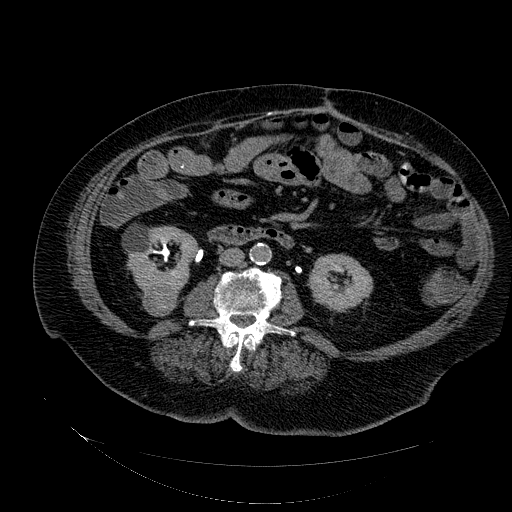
Picture 1: Axial slice of a contrast-enhanced CT (delayed phase), soft-tissue window (W 400, L 90), mean of 5 thin slices.
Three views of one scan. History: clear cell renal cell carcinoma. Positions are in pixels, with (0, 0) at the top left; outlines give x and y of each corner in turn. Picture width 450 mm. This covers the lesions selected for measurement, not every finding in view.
Tumor in the right kidney: 33 mm in long axis, averaging 75 HU; <outline>159 281 166 281 172 284 176 289 177 301 170 313 162 316 155 316 145 310 142 303 142 296 148 285</outline>.
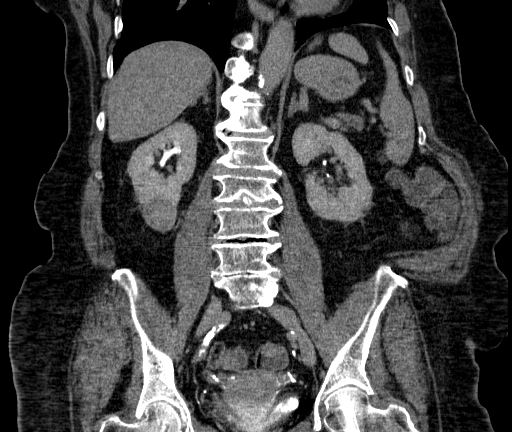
Picture 2: Coronal reformat of a contrast-enhanced CT (delayed phase), soft-tissue window (W 400, L 90).
The picture shows a tumor in the right kidney, 33 × 30 mm, mean 75 HU; <outline>153 197 166 197 174 205 177 212 173 226 169 230 154 230 147 224 144 219 142 211 143 207</outline>.
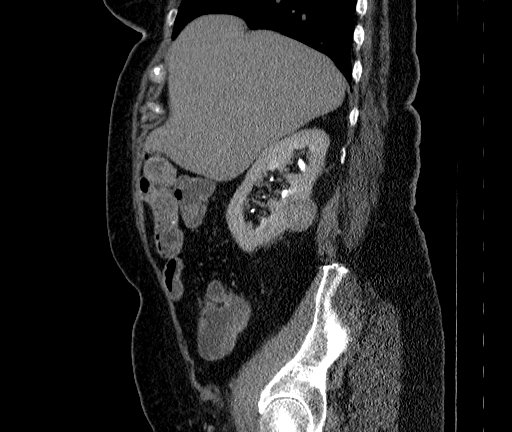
Picture 3: Delayed-phase CT, sagittal reformat, soft-tissue window (W 400, L 90).
Tumor in the right kidney: 34 × 32 mm, about 75 HU; <outline>289 197 309 197 317 207 314 219 306 230 292 230 286 226 281 210 284 201</outline>.
In three dimensions the tumor in the right kidney is 33 × 31 × 31 mm (long axis, short axis, height), with a volume near 16 mL. Its size fits the recorded stage, pT1a.